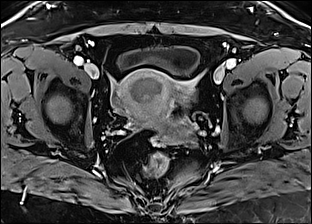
Picture 1: Axial slice of a fat-suppressed T1-weighted MRI.
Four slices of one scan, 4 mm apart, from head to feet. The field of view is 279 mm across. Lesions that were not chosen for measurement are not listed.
FINDINGS: The picture shows the uterus with the tumor inside it, 52 mm in long axis.
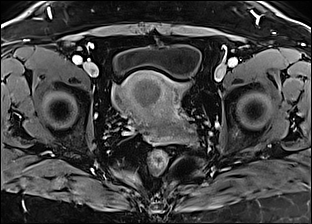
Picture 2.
FINDINGS: The uterus with the tumor inside it is seen (51 × 42 mm).
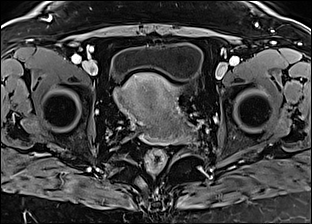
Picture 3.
FINDINGS: Uterus with the tumor inside it: 48 × 42 mm.
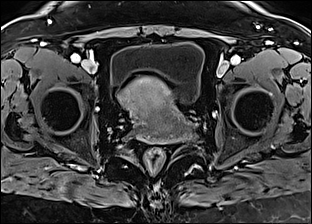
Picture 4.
FINDINGS: The picture shows the uterus with the tumor inside it, 42 × 34 mm.
IMPRESSION: The tumor in the uterus proved to be endometrioid adenocarcinoma of the endometrium.